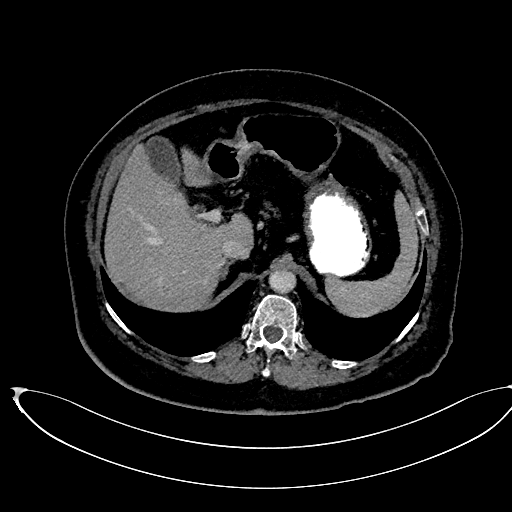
Picture 1: Axial slice of a contrast-enhanced CT (venous phase), soft-tissue window (W 300, L 70).
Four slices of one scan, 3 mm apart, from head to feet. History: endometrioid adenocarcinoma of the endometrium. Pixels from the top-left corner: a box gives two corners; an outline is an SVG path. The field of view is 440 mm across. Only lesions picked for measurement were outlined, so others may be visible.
The outer part of the right adrenal lesion is seen (1.2 × 0.7 cm); box x1=219 y1=267 x2=227 y2=279.
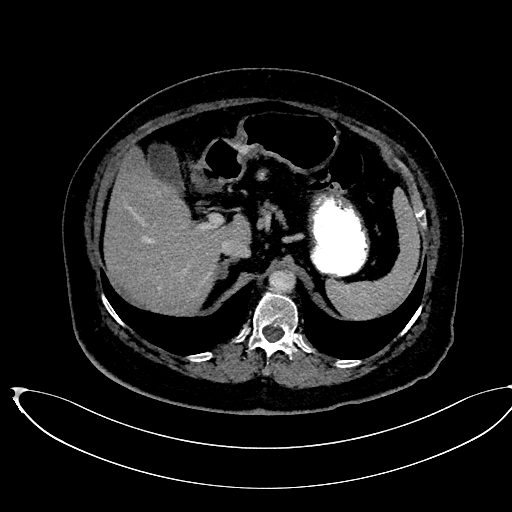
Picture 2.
The picture shows a right adrenal lesion, 1.5 cm in long axis; outline M221 263L226 264L228 273L226 278L219 279L215 275L216 265Z.
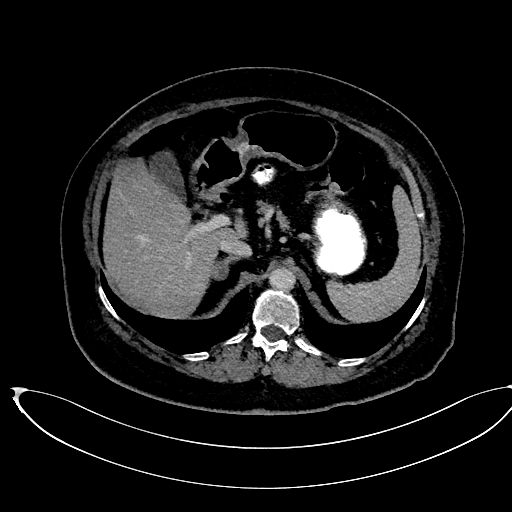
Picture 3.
The picture shows a right adrenal lesion, 1.9 cm in long axis; outline M216 260H223L228 265V276L223 280H214L211 276L212 264Z.
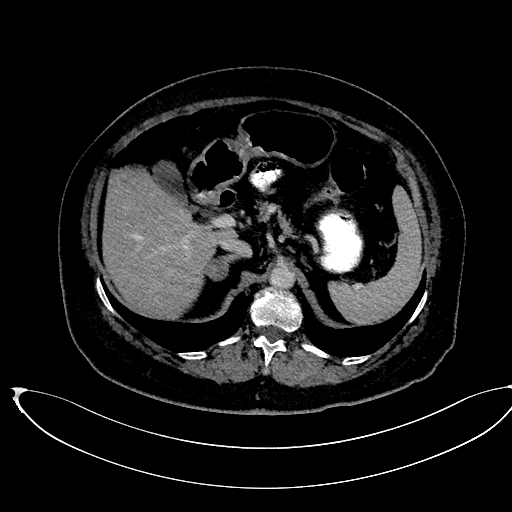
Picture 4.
Right adrenal lesion: 2.2 × 1.9 cm; outline M217 257H222L228 261L229 264L228 274L225 279L215 281L208 277L207 275V267L213 259Z.